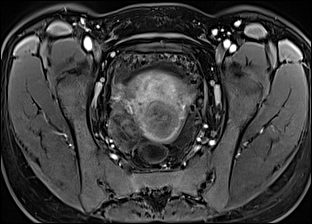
Picture 1: Oblique axial slice of a post-contrast fat-suppressed T1-weighted MRI.
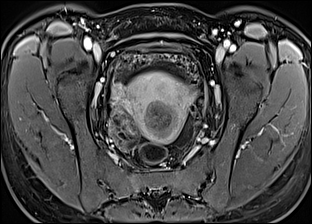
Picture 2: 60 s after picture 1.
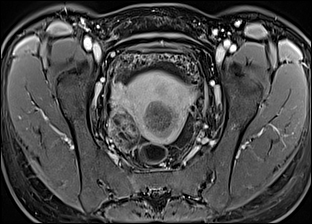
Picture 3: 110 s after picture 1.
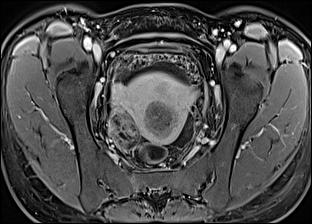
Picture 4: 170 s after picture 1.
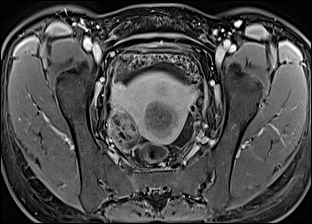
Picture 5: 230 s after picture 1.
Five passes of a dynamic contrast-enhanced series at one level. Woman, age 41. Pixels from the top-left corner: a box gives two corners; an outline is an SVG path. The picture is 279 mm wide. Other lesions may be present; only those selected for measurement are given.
- Uterus with the tumor inside it: 67 mm in long axis; outline M150 72L175 78L191 94L183 126L177 138L167 144L149 140L140 134L124 101L126 85L135 77Z
- Outer part of the left iliac lymph node: 5 × 3 mm; box x1=199 y1=98 x2=202 y2=103
Pathology of the tumor in the uterus: endometrioid endometrial carcinoma.